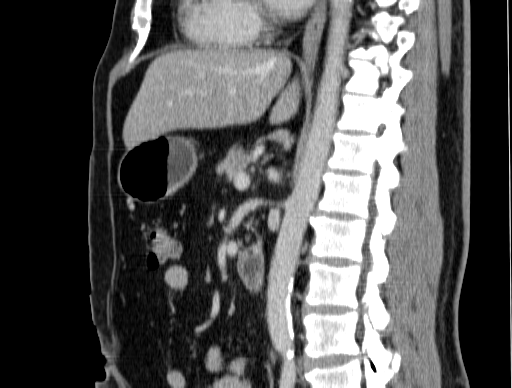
TECHNIQUE: Contrast-enhanced CT, sagittal reformat, soft-tissue window (W 350, L 50).
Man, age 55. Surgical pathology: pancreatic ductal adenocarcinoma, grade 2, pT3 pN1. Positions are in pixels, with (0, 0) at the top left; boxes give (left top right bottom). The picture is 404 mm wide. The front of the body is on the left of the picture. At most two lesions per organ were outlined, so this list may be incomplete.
FINDINGS: Pancreatic body mass: 17 mm in long axis, about 65 HU; box (229 150 248 166).